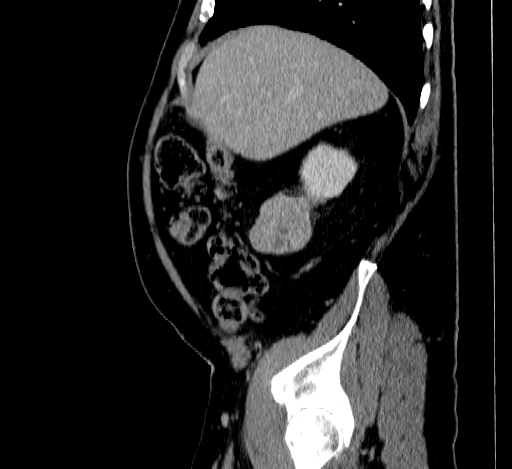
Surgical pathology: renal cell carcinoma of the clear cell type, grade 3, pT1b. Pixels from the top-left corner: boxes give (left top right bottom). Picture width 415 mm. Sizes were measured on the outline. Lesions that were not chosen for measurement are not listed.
Selected for measurement: A right renal mass is seen (59 × 48 mm, mean 80 HU); box (249 193 311 253).
Sagittal reformat of a contrast-enhanced CT (delayed phase), soft-tissue window (W 300, L 70).